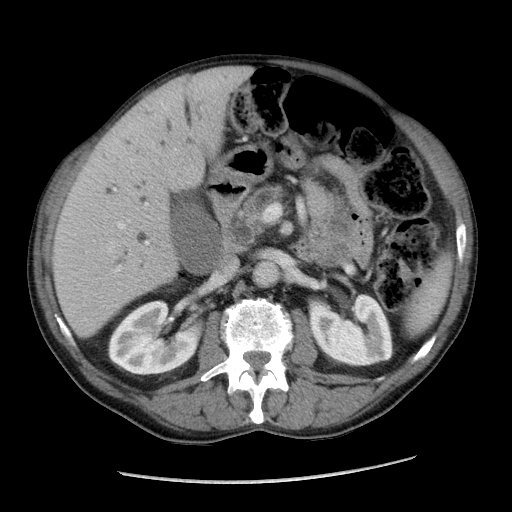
Picture 1: Axial slice of a contrast-enhanced CT, soft-tissue window (W 350, L 50).
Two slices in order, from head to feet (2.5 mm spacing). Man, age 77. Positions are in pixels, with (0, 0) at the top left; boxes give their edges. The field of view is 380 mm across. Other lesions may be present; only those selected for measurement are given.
FINDINGS: The edge of the pancreatic head mass is seen (1.2 × 0.9 cm); box (left=252, top=221, right=264, bottom=234).
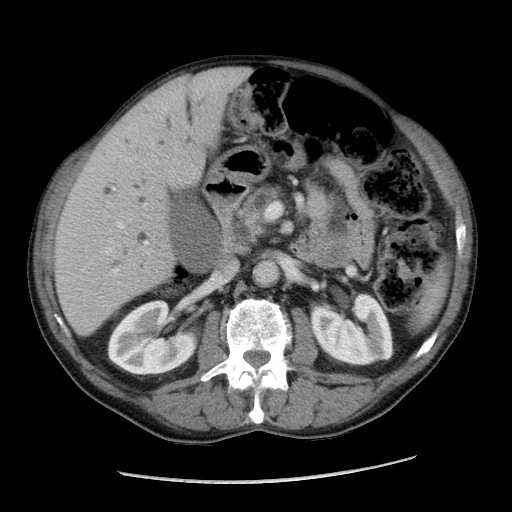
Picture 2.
FINDINGS: Outer part of the pancreatic head mass: 1.1 × 0.8 cm; box (left=251, top=221, right=264, bottom=232).